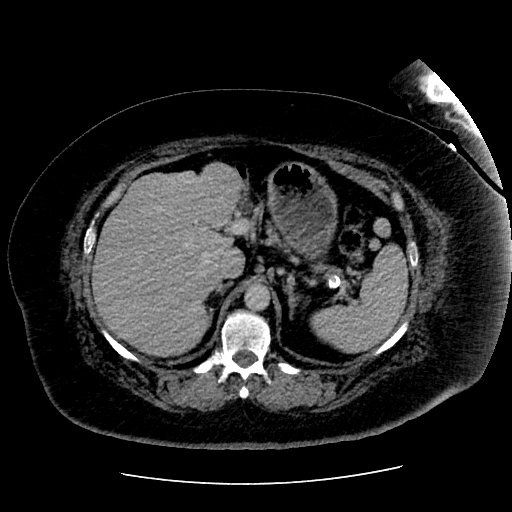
TECHNIQUE: Contrast-enhanced CT, axial slice, soft-tissue window.
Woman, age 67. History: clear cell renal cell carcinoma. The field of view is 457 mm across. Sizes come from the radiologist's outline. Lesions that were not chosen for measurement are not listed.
FINDINGS: A lesion in the right adrenal gland is seen (20 × 15 mm).